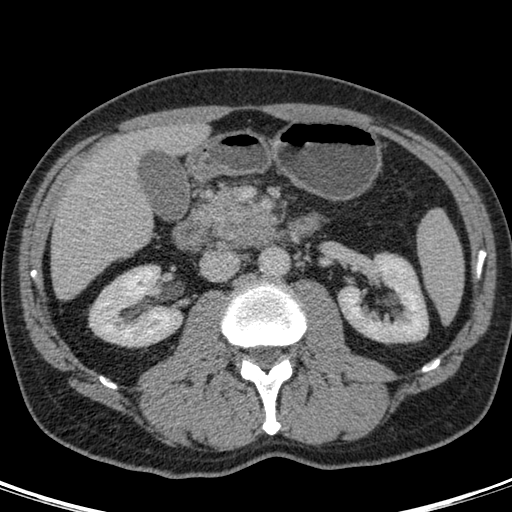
Venous-phase CT, axial slice, soft-tissue window, mean of 5 thin slices.
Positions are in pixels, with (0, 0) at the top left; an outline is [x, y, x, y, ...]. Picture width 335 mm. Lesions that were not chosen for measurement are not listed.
Tumor in the head of the pancreas: 52 × 33 mm; outline [227, 188, 233, 190, 238, 200, 253, 201, 263, 210, 276, 216, 278, 220, 277, 228, 272, 239, 264, 244, 241, 244, 217, 237, 213, 228, 202, 218, 200, 212, 201, 205, 218, 191].
Pathology of the tumor in the head of the pancreas: pancreatic ductal adenocarcinoma.